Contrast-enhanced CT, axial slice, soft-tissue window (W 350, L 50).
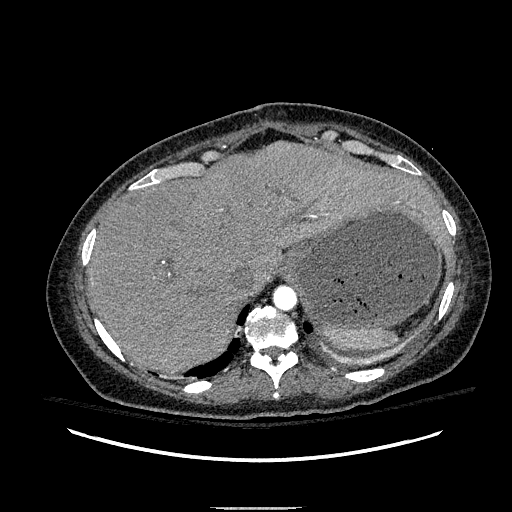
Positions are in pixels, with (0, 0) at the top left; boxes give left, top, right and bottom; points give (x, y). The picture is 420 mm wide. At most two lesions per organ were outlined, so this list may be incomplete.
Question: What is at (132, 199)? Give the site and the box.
Answer: Lesion in the liver, 16 mm in long axis, averaging 55 HU; <box>123 192 141 209</box>.